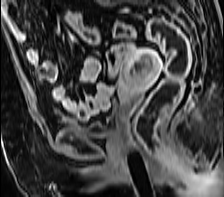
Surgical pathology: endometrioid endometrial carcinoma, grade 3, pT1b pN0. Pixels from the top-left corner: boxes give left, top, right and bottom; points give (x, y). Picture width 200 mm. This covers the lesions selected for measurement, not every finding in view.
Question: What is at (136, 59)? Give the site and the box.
Answer: Uterus with the tumor inside it, 48 mm in long axis; <box>117 47 161 93</box>.
Sagittal reformat of a post-contrast fat-suppressed T1-weighted MRI.